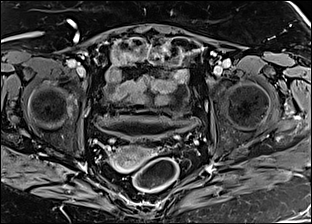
Picture 1: Axial slice of a post-contrast fat-suppressed T1-weighted MRI.
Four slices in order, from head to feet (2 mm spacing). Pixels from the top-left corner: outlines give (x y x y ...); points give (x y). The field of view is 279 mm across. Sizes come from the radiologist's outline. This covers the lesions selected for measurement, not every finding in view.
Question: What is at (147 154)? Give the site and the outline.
Answer: Outer part of the uterus, 4.3 × 2.5 cm; outline (136 145 144 148 153 148 157 151 156 155 127 173 116 170 111 164 112 155 121 146).
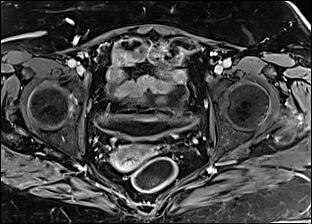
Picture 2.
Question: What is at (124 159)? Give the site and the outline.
Answer: Outer part of the uterus, 4.1 × 2.4 cm; outline (140 144 150 145 153 147 153 151 152 154 132 170 119 172 111 165 110 156 116 147 119 146).
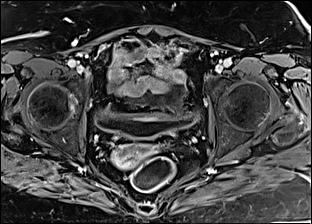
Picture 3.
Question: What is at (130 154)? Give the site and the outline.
Answer: Outer part of the uterus, 4.0 cm in long axis; outline (139 143 153 146 152 153 131 169 120 169 112 164 111 153 121 144).
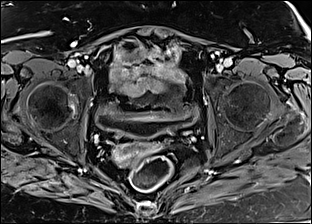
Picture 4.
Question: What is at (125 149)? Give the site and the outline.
Answer: Edge of the uterus, 3.8 cm in long axis; outline (147 142 152 145 150 152 134 166 121 168 113 160 113 150 118 145).